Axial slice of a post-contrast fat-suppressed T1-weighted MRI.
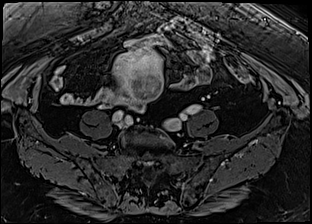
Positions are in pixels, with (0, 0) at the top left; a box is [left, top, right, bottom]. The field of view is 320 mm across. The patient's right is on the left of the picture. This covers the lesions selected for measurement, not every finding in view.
The edge of the uterus is seen (63 × 56 mm); box [112, 46, 163, 103].